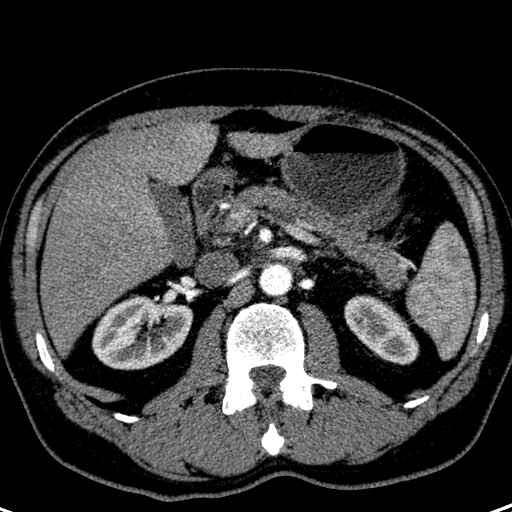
Picture 1: Arterial-phase CT, axial slice, soft-tissue window, mean of 5 thin slices.
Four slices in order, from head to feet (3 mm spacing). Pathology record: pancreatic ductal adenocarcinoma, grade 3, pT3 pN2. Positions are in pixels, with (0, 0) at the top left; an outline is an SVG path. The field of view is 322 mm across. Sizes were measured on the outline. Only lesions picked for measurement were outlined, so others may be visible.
FINDINGS: The picture shows the outer part of the mass in the head of the pancreas, 13 mm in long axis; outline M237 197L244 199L247 203V210L243 212L232 211L230 208L231 199Z.
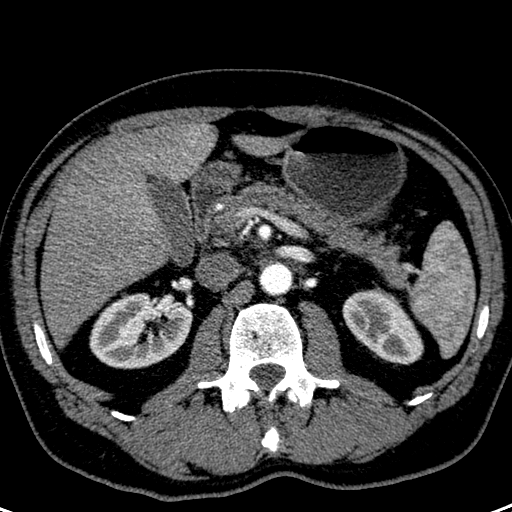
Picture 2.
FINDINGS: The picture shows the edge of the mass in the head of the pancreas, 19 × 15 mm; outline M232 196H243L246 199V208L242 221L237 223H230L225 221L223 207L226 201Z.
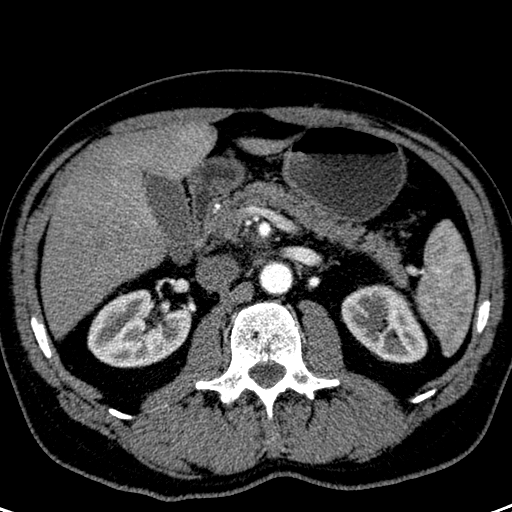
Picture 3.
FINDINGS: The edge of the mass in the head of the pancreas is seen (28 × 18 mm); outline M235 192H244L247 194L248 199L247 204L243 208V225L240 230L236 232H226L222 230L219 225V210L223 202Z.
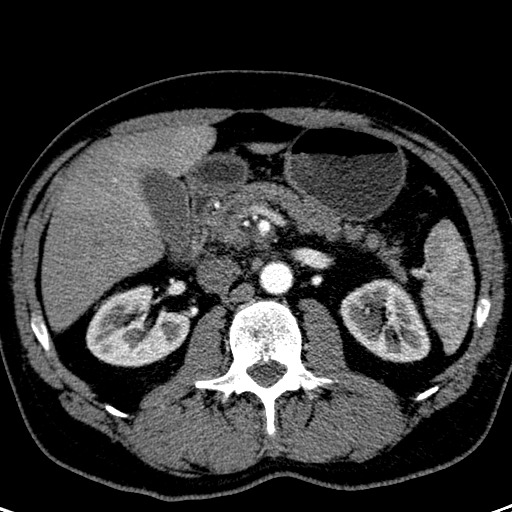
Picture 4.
FINDINGS: Mass in the head of the pancreas: 32 mm in long axis; outline M232 194H241L246 200L245 211L241 220L244 228L243 236L235 242L221 241L213 231L214 220L224 199Z.